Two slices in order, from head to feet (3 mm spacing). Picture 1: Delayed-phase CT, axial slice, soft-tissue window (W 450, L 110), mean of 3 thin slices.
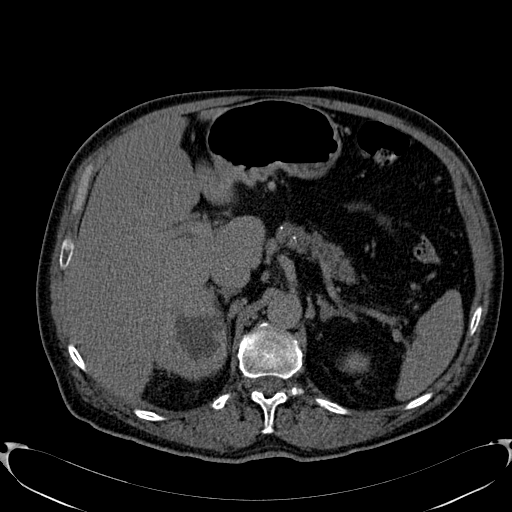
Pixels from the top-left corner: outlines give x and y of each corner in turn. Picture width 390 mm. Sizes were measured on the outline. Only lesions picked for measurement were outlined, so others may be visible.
Measured lesion: A mass in the right kidney is seen (73 × 56 mm, about 45 HU); <outline>204 286 215 294 227 321 227 356 221 367 210 376 186 379 161 368 156 356 156 334 163 318 192 287</outline>.
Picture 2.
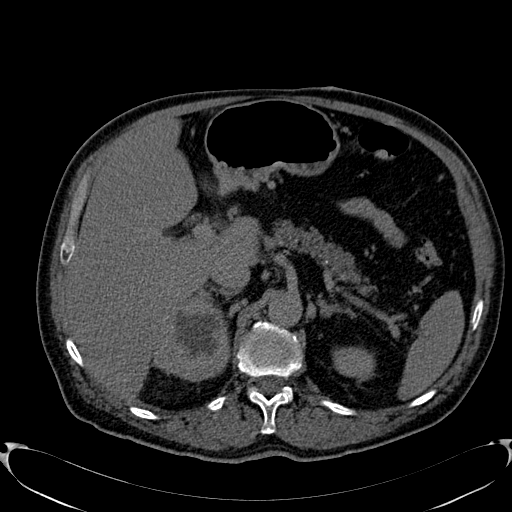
Mass in the right kidney: 71 mm in long axis, mean 45 HU; <outline>203 289 216 298 222 310 227 329 229 353 227 363 219 374 205 380 189 380 171 375 159 367 154 353 155 336 164 313 188 294</outline>.
The mass in the right kidney proved to be renal cell carcinoma of the clear cell type.